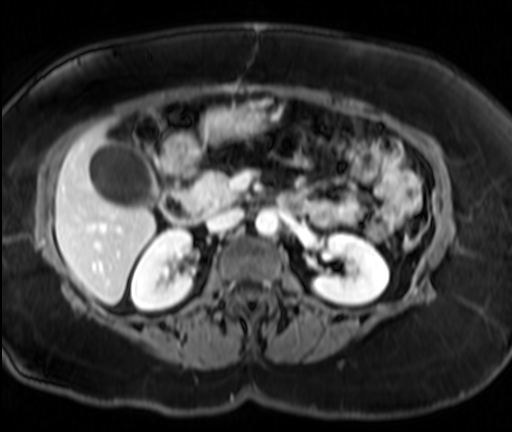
Picture 1: Axial slice of a post-contrast fat-suppressed T1-weighted MRI.
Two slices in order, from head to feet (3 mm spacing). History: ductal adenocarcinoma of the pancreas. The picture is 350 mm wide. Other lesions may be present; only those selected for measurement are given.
A tumor in the head of the pancreas is seen (29 × 26 mm).
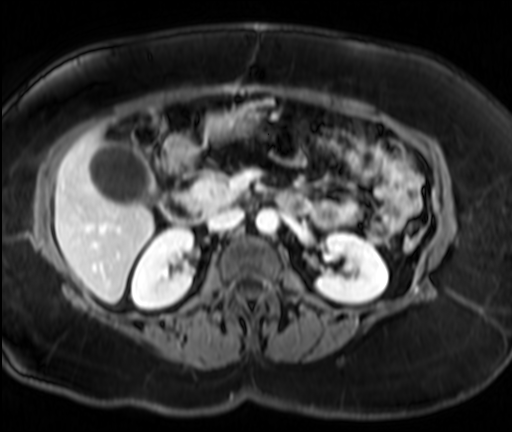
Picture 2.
Tumor in the head of the pancreas: 30 mm in long axis.